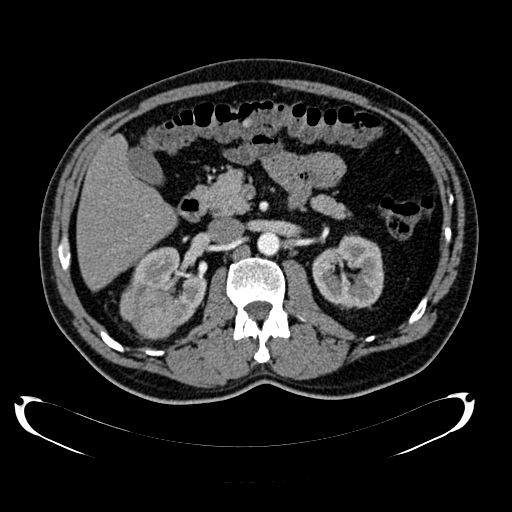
Picture 1: Axial slice of an arterial-phase CT, soft-tissue window (W 350, L 50), mean of 3 thin slices.
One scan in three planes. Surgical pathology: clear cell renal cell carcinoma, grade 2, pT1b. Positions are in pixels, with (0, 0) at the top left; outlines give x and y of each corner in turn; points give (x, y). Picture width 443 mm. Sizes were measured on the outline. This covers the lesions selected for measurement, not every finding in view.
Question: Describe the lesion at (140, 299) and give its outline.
Answer: Mass in the right kidney, 56 × 44 mm; <outline>134 284 145 284 167 292 180 309 177 326 162 337 138 334 121 313 121 296 126 288</outline>.
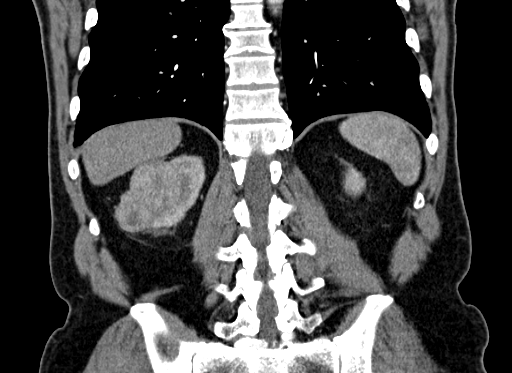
Picture 2: Contrast-enhanced CT (arterial phase), coronal reformat, soft-tissue window.
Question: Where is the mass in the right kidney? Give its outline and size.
Answer: <outline>152 157 165 157 165 161 178 167 182 177 178 192 180 202 172 208 175 213 139 231 121 228 116 210 121 197 129 191 134 169</outline>, 73 × 48 mm.
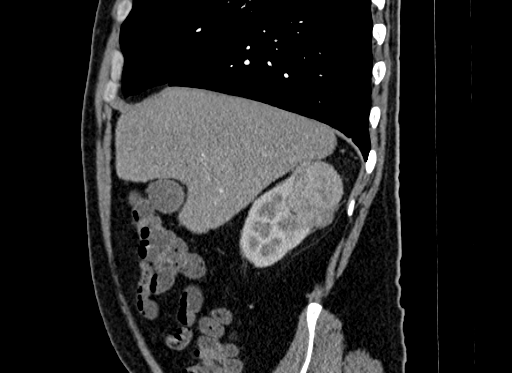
Picture 3: Arterial-phase CT, sagittal reformat, soft-tissue window.
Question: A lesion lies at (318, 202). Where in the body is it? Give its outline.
Answer: Mass in the right kidney, 61 × 45 mm; <outline>317 159 327 163 338 173 341 195 329 219 332 222 310 228 298 224 293 216 295 214 285 203 287 196 294 191 289 177 292 169 300 163</outline>.
Whole mass in the right kidney: 56 × 44 mm across and 65 mm from top to bottom; volume about 80 mL.